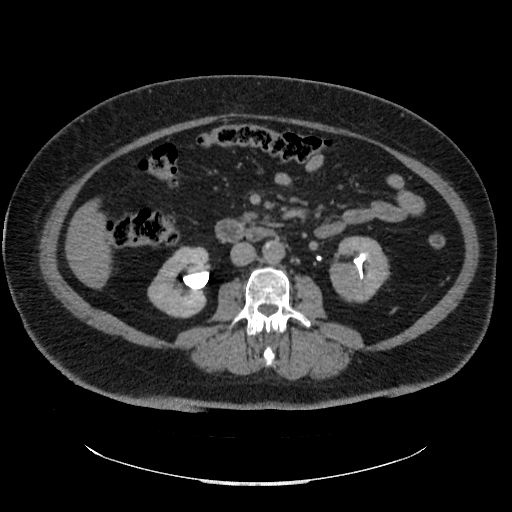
Picture 1: Axial slice of a delayed-phase CT, soft-tissue window, mean of 3 thin slices.
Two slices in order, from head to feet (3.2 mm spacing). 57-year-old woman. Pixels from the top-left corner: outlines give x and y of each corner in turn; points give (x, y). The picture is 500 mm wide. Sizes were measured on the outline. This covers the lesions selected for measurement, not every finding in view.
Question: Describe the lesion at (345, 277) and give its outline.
Answer: Left renal mass, 37 mm in long axis; <outline>339 262 354 263 358 269 361 281 361 287 359 291 348 293 337 290 333 286 330 276 331 265</outline>.
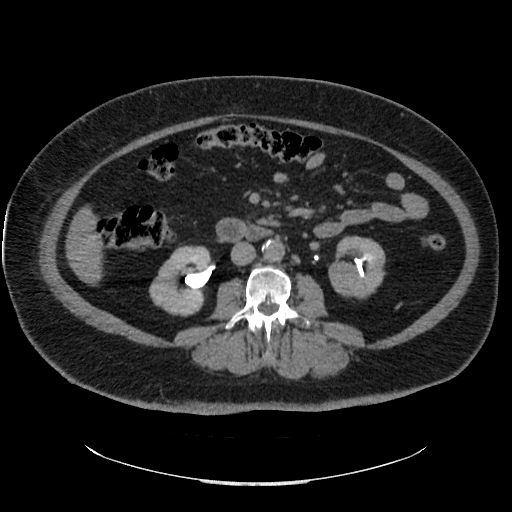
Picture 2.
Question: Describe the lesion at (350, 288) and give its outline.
Answer: Left renal mass, 40 mm in long axis; <outline>334 262 345 262 353 265 356 267 363 282 363 288 360 294 355 295 345 295 339 292 333 286 330 280 329 270 330 266</outline>.
Tissue diagnosis of the left renal mass: clear cell RCC.